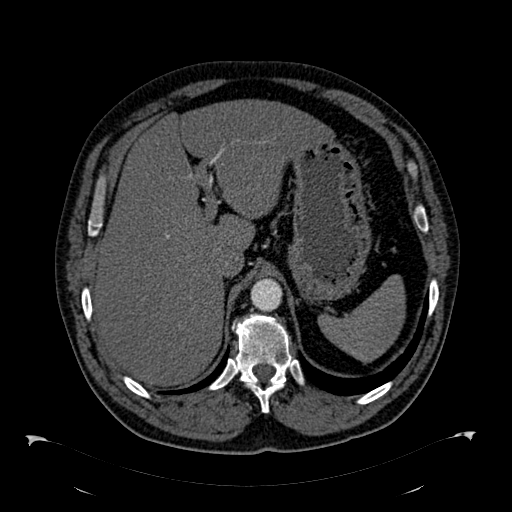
Picture 1: Axial slice of a contrast-enhanced CT, soft-tissue window (W 450, L 110), mean of 3 thin slices.
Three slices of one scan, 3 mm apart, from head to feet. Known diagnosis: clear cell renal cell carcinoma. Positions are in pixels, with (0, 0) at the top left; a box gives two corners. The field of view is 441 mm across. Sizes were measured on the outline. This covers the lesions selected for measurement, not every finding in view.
A lesion in the spine is seen (11 × 10 mm); box x1=276 y1=351 x2=286 y2=363.
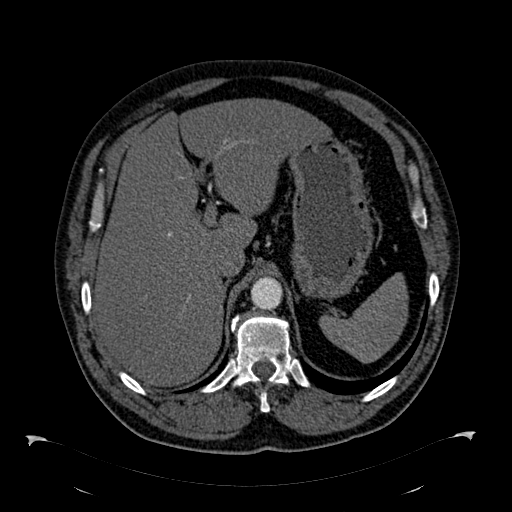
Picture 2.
Lesion in the spine: 9 × 7 mm; box x1=276 y1=354 x2=283 y2=363.
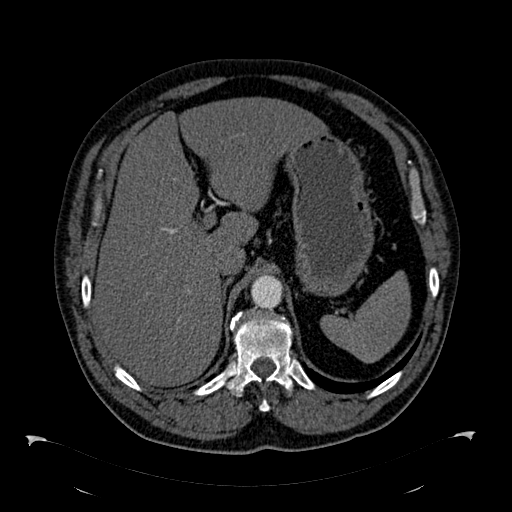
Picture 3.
A right adrenal lesion is seen (10 × 7 mm); box x1=224 y1=276 x2=234 y2=285.